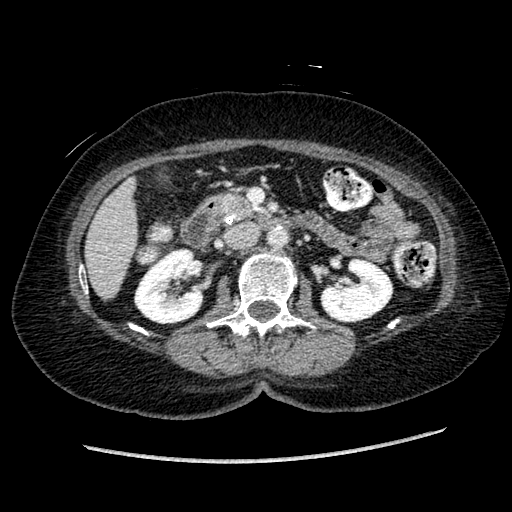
Contrast-enhanced CT (venous phase), axial slice, soft-tissue window (W 350, L 50).
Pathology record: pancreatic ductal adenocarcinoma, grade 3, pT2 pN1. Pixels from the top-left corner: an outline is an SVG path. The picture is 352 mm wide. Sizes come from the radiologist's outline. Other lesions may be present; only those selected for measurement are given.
- Mass in the head of the pancreas: 23 mm in long axis, about 120 HU; outline M227 194H236L247 199L251 207V212L246 217L237 218L230 214H223L220 209V202Z